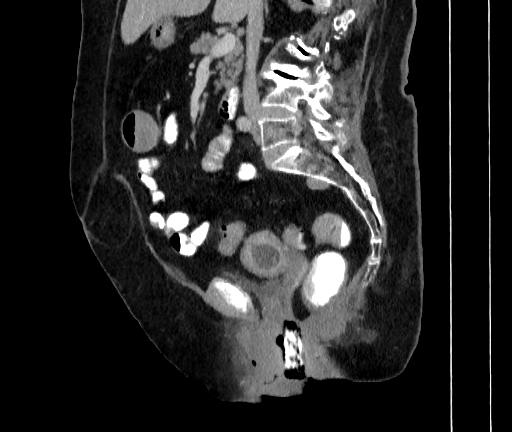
Sagittal reformat of a venous-phase CT, soft-tissue window (W 360, L 60).
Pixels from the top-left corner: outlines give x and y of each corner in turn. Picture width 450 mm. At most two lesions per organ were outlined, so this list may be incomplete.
- Tumor-bearing uterus: 6.3 × 4.2 cm, about 55 HU; <outline>269 229 279 240 303 253 309 266 308 272 291 293 283 293 280 282 257 276 243 267 241 248 251 234</outline>
Pathology of the tumor in the uterus: endometrioid endometrial carcinoma.